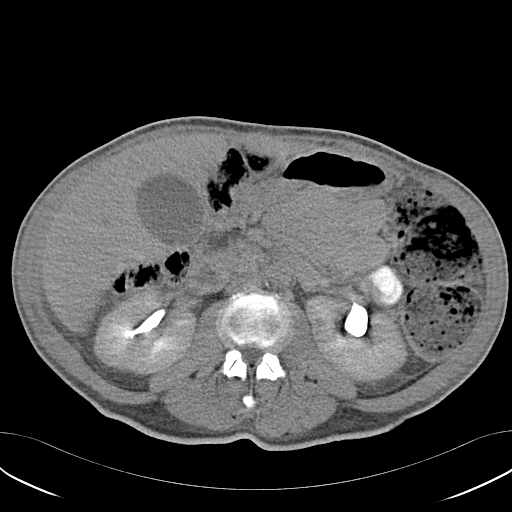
Axial slice of a contrast-enhanced CT (delayed phase), soft-tissue window (W 350, L 50).
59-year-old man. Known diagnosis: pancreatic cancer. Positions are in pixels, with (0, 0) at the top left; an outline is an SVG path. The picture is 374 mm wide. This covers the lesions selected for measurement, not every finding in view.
The picture shows a pancreatic mass, 1.9 × 1.7 cm; outline M238 244L250 245L254 250L255 256L248 262L238 265L233 259L231 247Z.